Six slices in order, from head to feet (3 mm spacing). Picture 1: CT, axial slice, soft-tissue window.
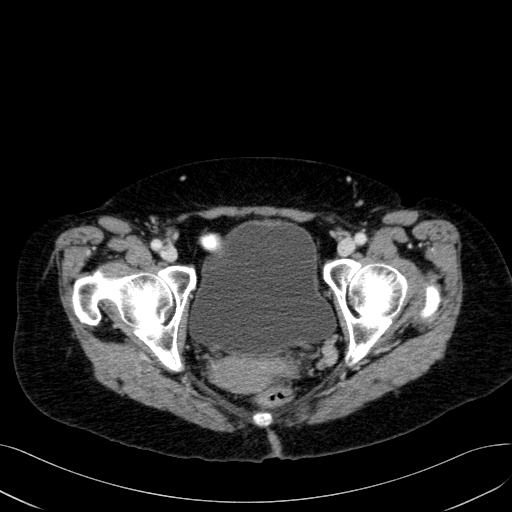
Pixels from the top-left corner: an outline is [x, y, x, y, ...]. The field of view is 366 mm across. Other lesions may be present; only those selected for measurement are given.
Outlined region in the uterus: 52 mm in long axis; outline [227, 358, 267, 358, 278, 361, 281, 366, 280, 373, 270, 383, 248, 393, 232, 392, 217, 385, 210, 375, 211, 365].
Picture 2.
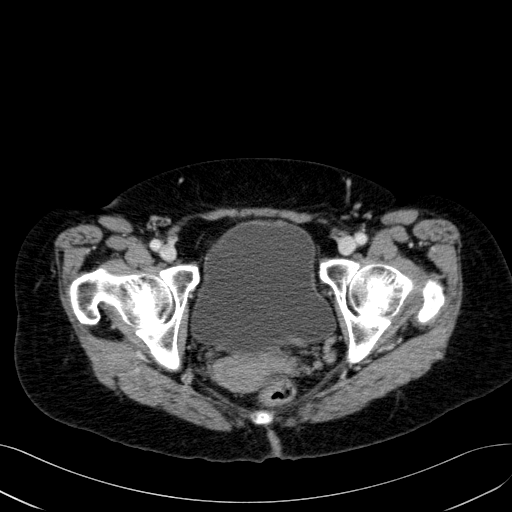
Outlined region in the uterus: 50 mm in long axis; outline [236, 356, 273, 356, 279, 360, 280, 364, 276, 372, 255, 387, 242, 390, 227, 388, 217, 382, 211, 372, 215, 362].
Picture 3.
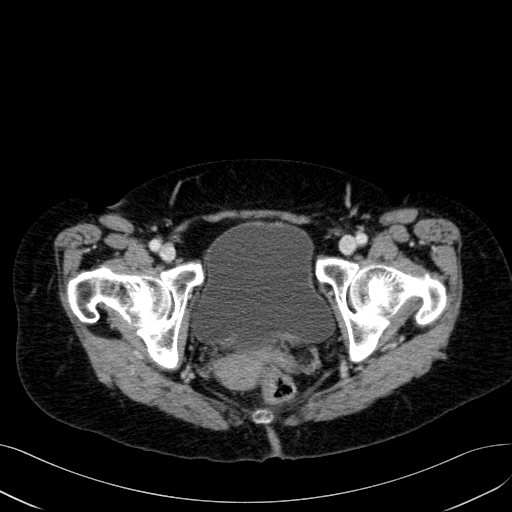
The picture shows the outlined region in the uterus, 36 × 24 mm; outline [244, 355, 262, 363, 262, 374, 252, 386, 236, 388, 218, 380, 213, 370, 214, 363, 222, 357].
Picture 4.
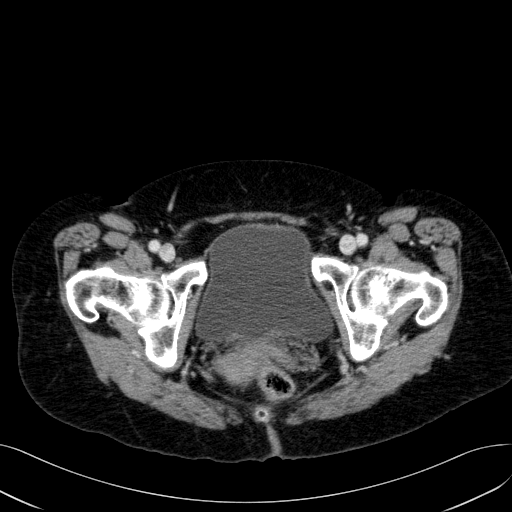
Edge of the outlined region in the uterus: 30 × 24 mm; outline [229, 353, 244, 353, 251, 357, 255, 365, 255, 370, 252, 377, 246, 382, 233, 385, 227, 382, 222, 374, 216, 372, 214, 367, 214, 362, 219, 356].
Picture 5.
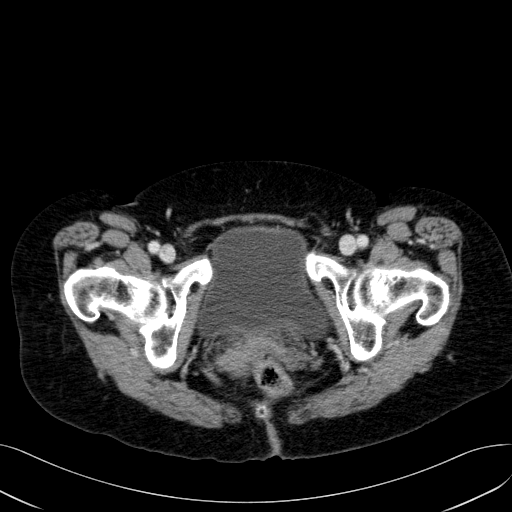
The outer part of the outlined region in the uterus is seen (23 × 20 mm); outline [235, 347, 240, 347, 242, 348, 246, 352, 248, 358, 247, 369, 244, 375, 238, 377, 226, 371, 221, 369, 217, 364, 217, 358, 220, 353].
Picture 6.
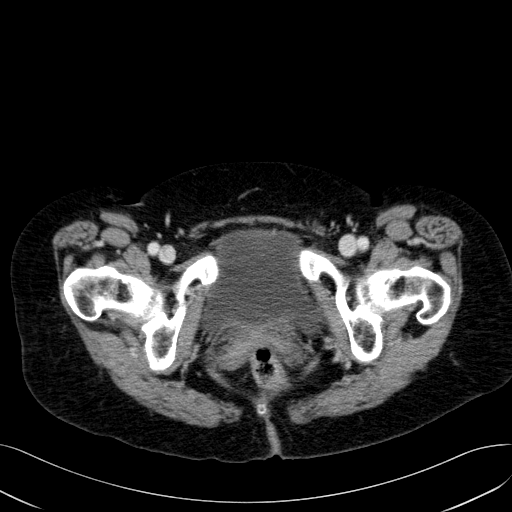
The outer part of the outlined region in the uterus is seen (24 × 16 mm); outline [238, 343, 244, 344, 248, 351, 246, 361, 235, 369, 227, 370, 221, 368, 219, 360, 229, 346].
Pathology of the tumor in the uterus: endometrioid endometrial carcinoma.